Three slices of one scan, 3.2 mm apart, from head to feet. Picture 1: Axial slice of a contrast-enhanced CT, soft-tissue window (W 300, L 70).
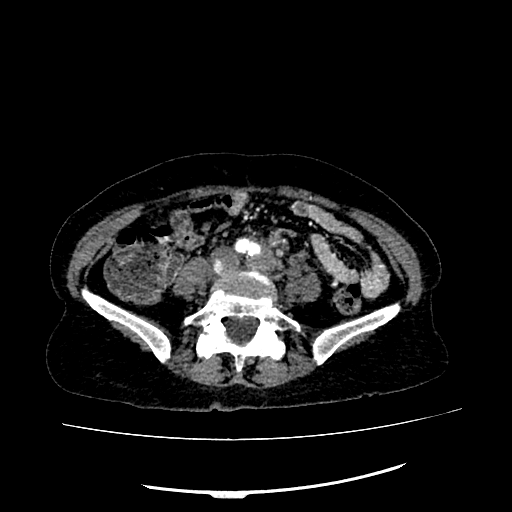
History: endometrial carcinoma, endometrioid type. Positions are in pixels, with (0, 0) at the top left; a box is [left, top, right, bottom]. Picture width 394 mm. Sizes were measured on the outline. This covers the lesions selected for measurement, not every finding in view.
[{"finding": "outer part of the mass in the retroperitoneum", "details": "2.3 × 1.9 cm", "box": "[248, 243, 276, 270]"}]
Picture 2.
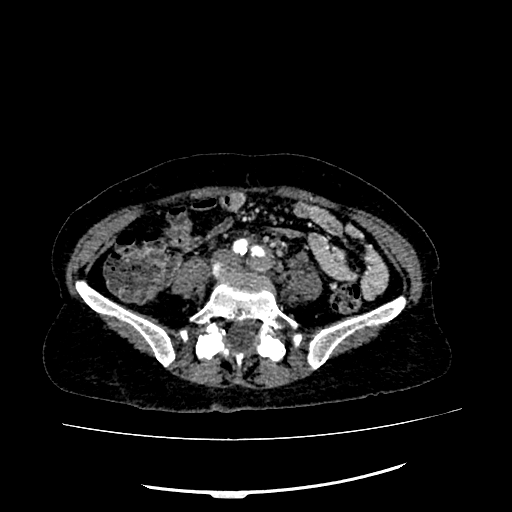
[{"finding": "edge of the mass in the retroperitoneum", "details": "1.9 × 1.1 cm", "box": "[250, 251, 273, 270]"}]
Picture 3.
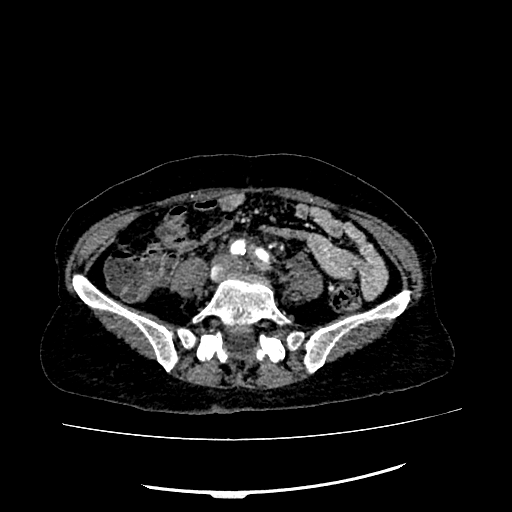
[{"finding": "edge of the mass in the retroperitoneum", "details": "1.1 cm in long axis", "box": "[256, 262, 269, 272]"}]